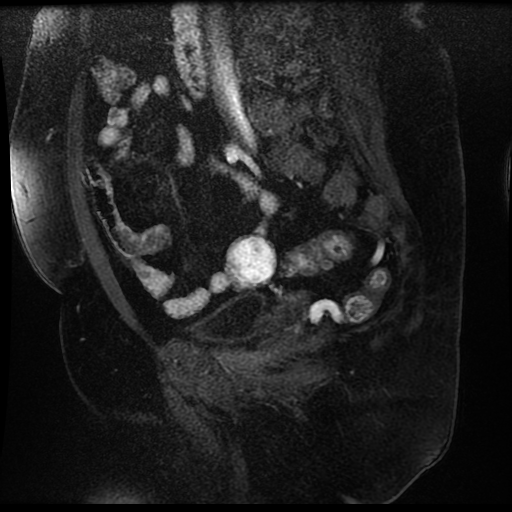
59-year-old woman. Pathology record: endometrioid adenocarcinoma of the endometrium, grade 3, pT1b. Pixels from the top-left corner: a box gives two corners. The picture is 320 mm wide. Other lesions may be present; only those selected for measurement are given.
The picture shows the tumor-bearing uterus, 35 × 34 mm; box x1=225 y1=236 x2=276 y2=287.
Post-contrast fat-suppressed T1-weighted MRI, sagittal slice.